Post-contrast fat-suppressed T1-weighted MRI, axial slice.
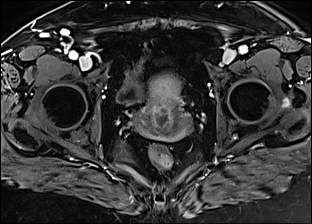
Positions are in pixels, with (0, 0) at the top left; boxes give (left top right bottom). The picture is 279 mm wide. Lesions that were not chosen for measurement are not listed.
FINDINGS: The picture shows the uterus, 56 mm in long axis; box (148 71 180 132).